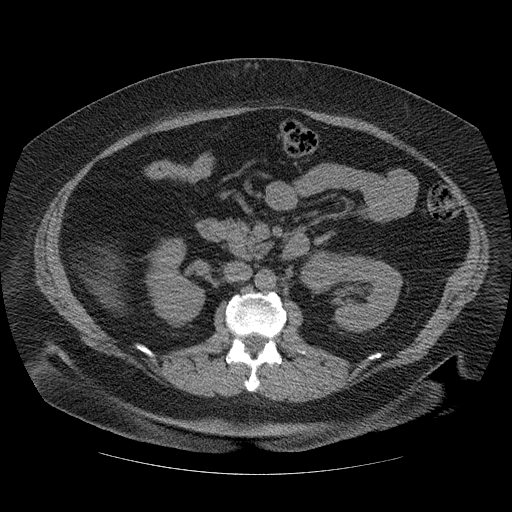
CT, axial slice, soft-tissue window (W 400, L 40).
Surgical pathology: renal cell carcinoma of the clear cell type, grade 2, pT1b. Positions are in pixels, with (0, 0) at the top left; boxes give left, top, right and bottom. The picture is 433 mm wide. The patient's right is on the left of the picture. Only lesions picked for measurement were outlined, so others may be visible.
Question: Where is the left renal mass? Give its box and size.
Answer: <box>300 251 343 292</box>, 3.9 cm in long axis, mean 25 HU.